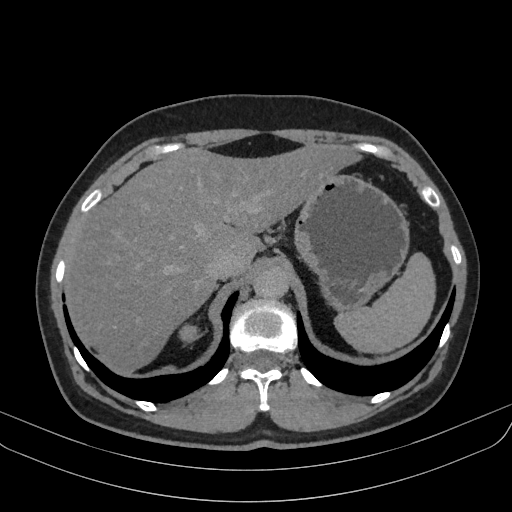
Picture 1: Contrast-enhanced CT (delayed phase), axial slice, soft-tissue window (W 400, L 50).
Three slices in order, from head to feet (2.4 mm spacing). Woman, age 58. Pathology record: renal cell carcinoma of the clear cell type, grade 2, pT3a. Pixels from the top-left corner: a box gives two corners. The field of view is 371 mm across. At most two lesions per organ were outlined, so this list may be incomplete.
- Outer part of the right renal mass: 16 × 14 mm; box x1=179 y1=324 x2=198 y2=342
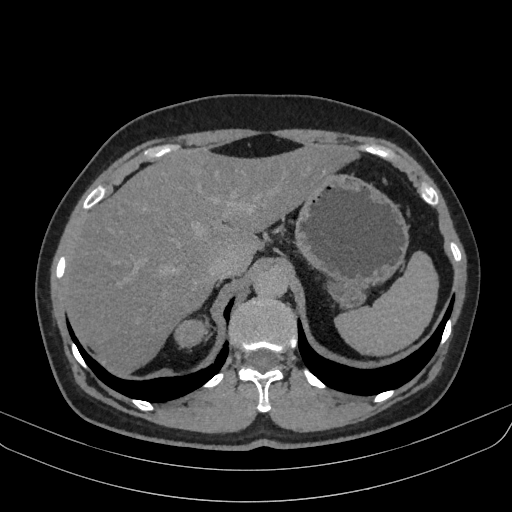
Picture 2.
- Edge of the right renal mass: 24 mm in long axis; box x1=174 y1=319 x2=205 y2=346
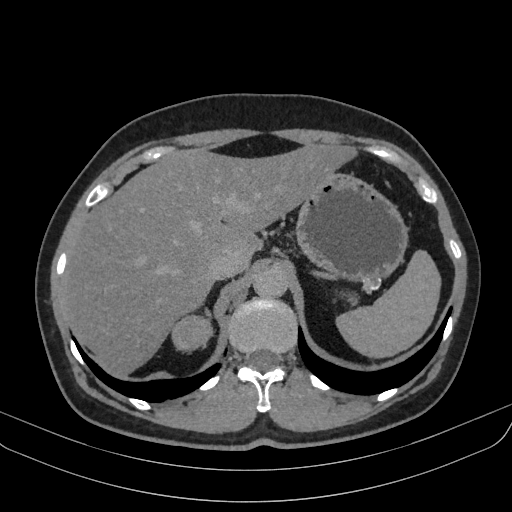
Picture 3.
- Right renal mass: 31 × 25 mm, mean 55 HU; box x1=171 y1=315 x2=212 y2=350